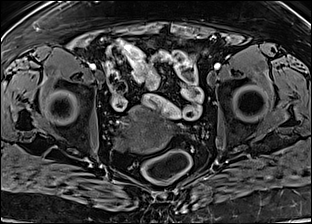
Picture 1: Axial slice of a post-contrast fat-suppressed T1-weighted MRI.
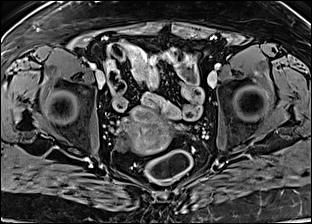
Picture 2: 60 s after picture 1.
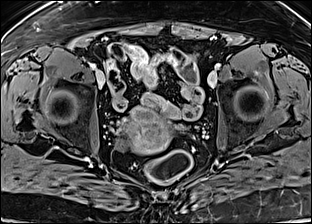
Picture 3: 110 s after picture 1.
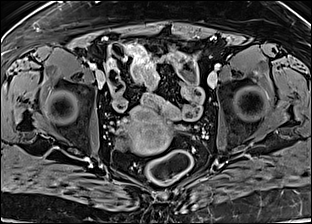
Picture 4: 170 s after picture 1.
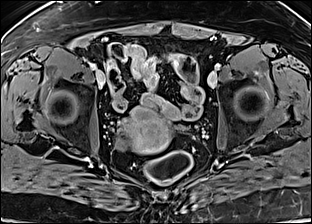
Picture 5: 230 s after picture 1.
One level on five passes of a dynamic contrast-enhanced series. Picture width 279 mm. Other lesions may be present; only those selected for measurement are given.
The picture shows the tumor-bearing uterus, 4.7 × 3.5 cm.
Compared with picture 1, the tumor-bearing uterus has a signal of 1.7× on picture 2, 1.8× on picture 3, 1.8× on picture 4 and 1.9× on picture 5.
The tumor in the uterus proved to be endometrioid endometrial carcinoma.